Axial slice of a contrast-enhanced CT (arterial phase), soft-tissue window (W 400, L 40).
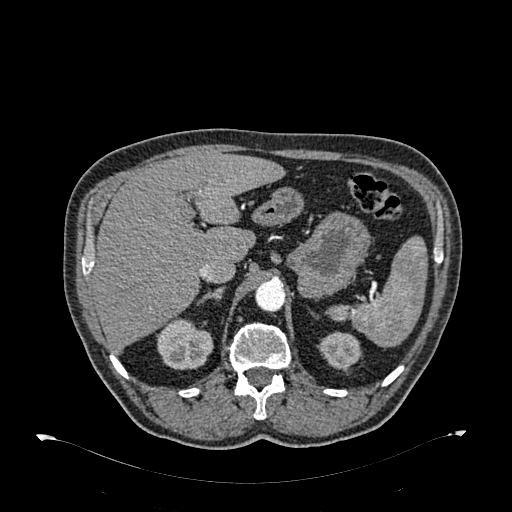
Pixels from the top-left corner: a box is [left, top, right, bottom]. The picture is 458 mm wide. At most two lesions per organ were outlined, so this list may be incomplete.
Selected for measurement: Retroperitoneal lymph node: 12 × 9 mm, about 60 HU; box [270, 253, 281, 263].